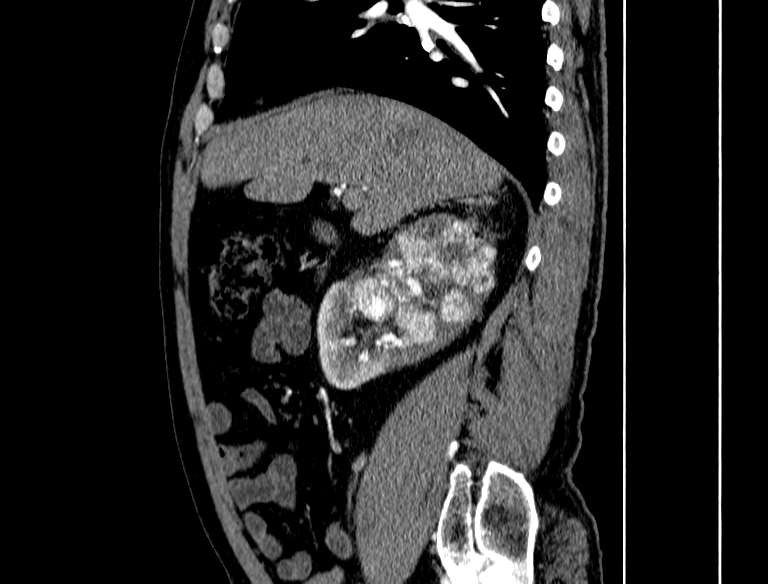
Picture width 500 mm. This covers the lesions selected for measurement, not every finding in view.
- Outlined region in the right kidney: 114 mm in long axis, about 90 HU
Sagittal reformat of a contrast-enhanced CT (arterial phase), soft-tissue window (W 300, L 70).